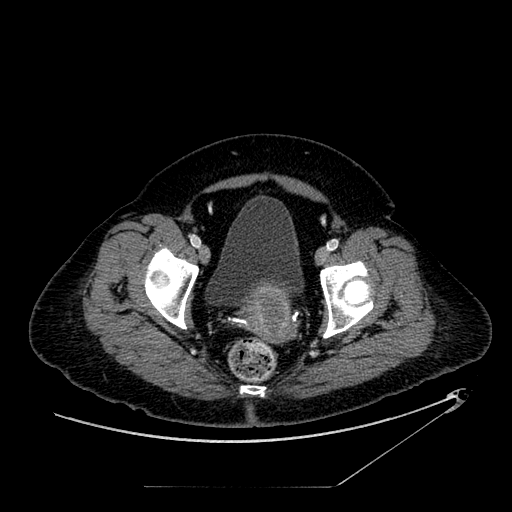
Picture 1: Axial slice of a contrast-enhanced CT, soft-tissue window (W 400, L 90).
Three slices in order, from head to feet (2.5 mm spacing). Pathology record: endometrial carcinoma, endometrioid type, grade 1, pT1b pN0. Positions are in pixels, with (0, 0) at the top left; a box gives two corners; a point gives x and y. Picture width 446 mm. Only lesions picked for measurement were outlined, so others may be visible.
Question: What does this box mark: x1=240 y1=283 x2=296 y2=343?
Answer: Tumor-bearing uterus, 5.4 cm in long axis, averaging 85 HU.
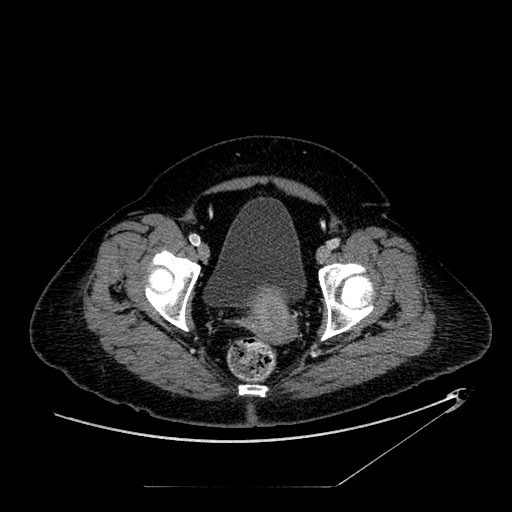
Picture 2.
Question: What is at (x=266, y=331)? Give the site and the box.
Answer: Uterus, 5.2 × 4.0 cm, averaging 85 HU; box x1=244 y1=287 x2=295 y2=344.
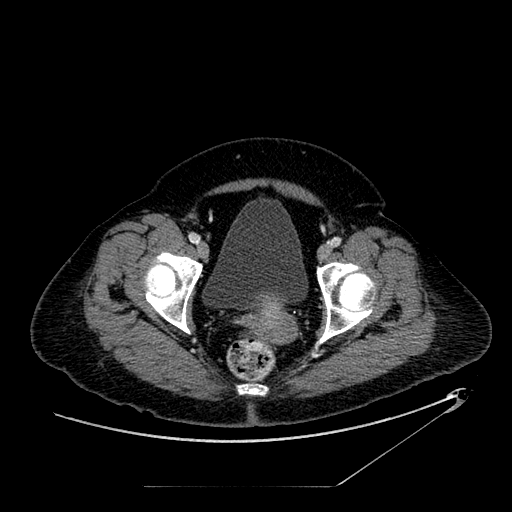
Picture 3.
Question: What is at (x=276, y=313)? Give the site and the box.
Answer: Outer part of the uterus, 3.1 × 2.3 cm; box x1=258 y1=295 x2=284 y2=329.